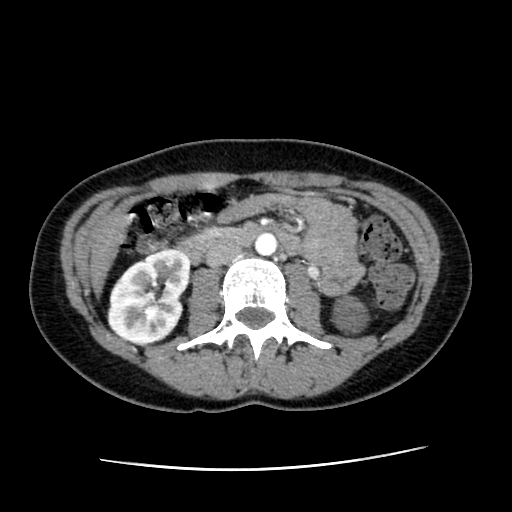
Picture 1: Axial slice of a contrast-enhanced CT, soft-tissue window (W 350, L 50).
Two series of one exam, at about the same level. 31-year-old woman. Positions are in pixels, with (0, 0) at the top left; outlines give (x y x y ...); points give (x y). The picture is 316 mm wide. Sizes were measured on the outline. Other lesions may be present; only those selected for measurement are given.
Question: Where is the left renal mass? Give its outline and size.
Answer: Outline (354 296 358 298 365 305 368 312 368 321 365 328 360 332 346 333 338 330 333 324 331 317 332 308 336 300 340 297), 25 × 23 mm, about 30 HU.
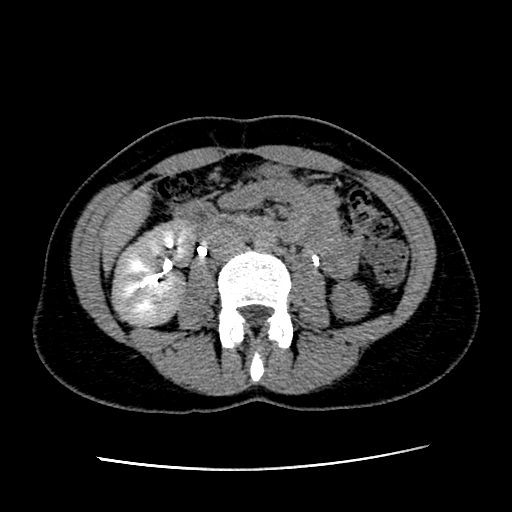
Picture 2: Contrast-enhanced CT (delayed phase), axial slice, soft-tissue window (W 300, L 70).
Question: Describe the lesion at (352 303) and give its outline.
Answer: Left renal mass, 26 mm in long axis, about 55 HU; outline (349 280 360 283 366 287 370 295 370 305 367 313 355 320 346 320 337 317 331 308 331 292 337 283).
Mean attenuation of the left renal mass: 30 HU on picture 1 and 55 HU on picture 2 (delayed phase).
The left renal mass proved to be renal cell carcinoma of the clear cell type.